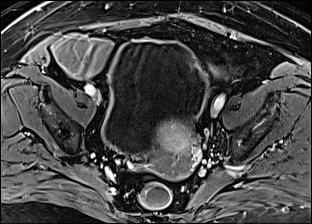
Picture 1: Post-contrast fat-suppressed T1-weighted MRI, axial slice.
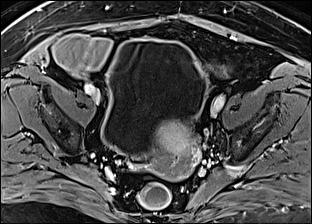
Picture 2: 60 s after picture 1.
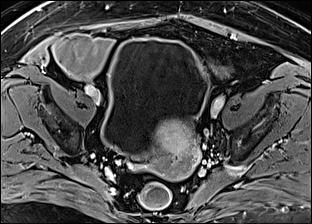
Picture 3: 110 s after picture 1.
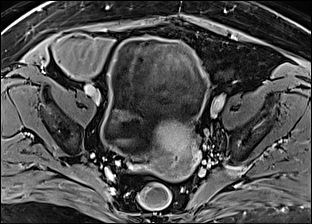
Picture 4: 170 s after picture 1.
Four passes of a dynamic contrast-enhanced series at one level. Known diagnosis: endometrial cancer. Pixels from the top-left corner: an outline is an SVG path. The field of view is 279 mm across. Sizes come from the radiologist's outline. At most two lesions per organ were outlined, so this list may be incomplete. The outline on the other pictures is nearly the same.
- Uterus: 38 mm in long axis; outline M167 121H177L187 125L191 130L193 138L189 153L186 157H179L161 147L157 136V129L159 124Z